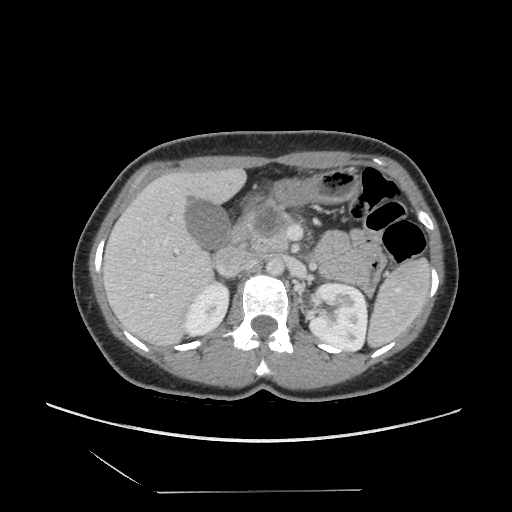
Picture 1: Axial slice of a venous-phase CT, soft-tissue window (W 400, L 40).
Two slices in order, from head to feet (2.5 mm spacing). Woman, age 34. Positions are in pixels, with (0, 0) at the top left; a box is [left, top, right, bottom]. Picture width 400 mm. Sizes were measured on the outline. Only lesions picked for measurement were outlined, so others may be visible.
FINDINGS: The picture shows a tumor in the head of the pancreas, 27 mm in long axis; box [252, 206, 285, 238].
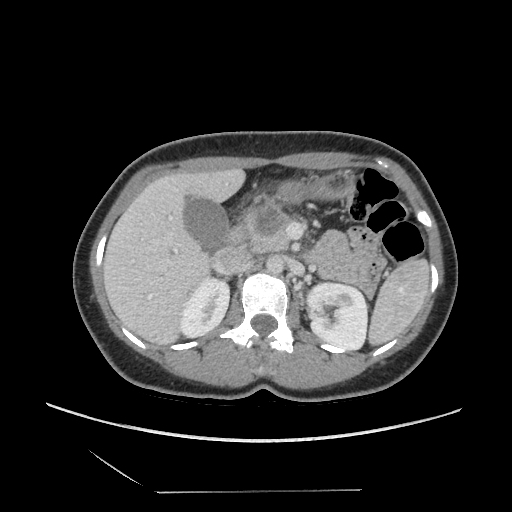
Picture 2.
FINDINGS: A tumor in the head of the pancreas is seen (26 × 26 mm); box [253, 207, 284, 237].
IMPRESSION: The tumor in the head of the pancreas proved to be ductal adenocarcinoma of the pancreas.